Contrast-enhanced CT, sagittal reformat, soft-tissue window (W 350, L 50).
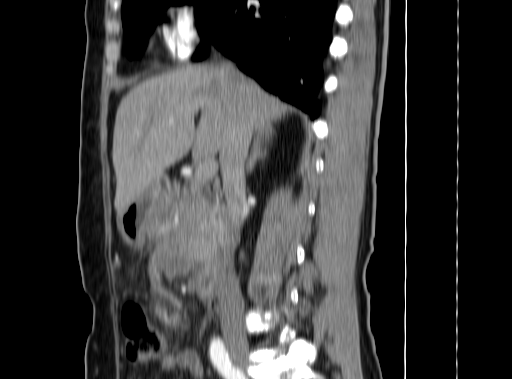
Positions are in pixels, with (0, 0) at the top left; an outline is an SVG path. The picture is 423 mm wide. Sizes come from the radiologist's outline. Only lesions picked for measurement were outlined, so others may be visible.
[{"finding": "tumor in the head of the pancreas", "details": "78 × 60 mm, mean 60 HU", "outline": "M171 201H206L221 204L219 210L225 216L224 228L227 233L224 246L216 251L220 254L207 264L186 272V273H166L164 267L149 264L152 261L150 260L158 237L146 233L154 229L153 224L156 218L170 211L173 205Z"}]
Pathology of the tumor in the head of the pancreas: pancreatic ductal adenocarcinoma.